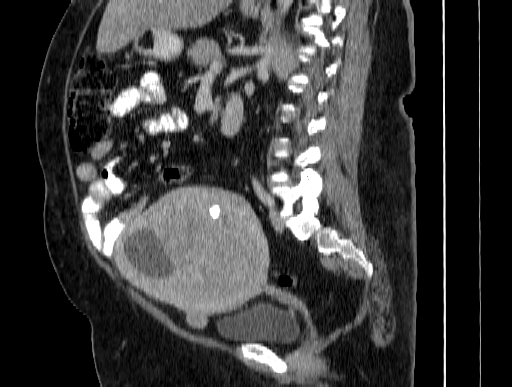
Sagittal reformat of a contrast-enhanced CT, soft-tissue window (W 350, L 50).
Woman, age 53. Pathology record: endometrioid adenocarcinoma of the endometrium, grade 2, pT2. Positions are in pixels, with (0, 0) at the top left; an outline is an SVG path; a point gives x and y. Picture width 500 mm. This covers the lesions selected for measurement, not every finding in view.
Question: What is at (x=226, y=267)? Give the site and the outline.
Answer: Uterus with the tumor inside it, 195 × 138 mm; outline M198 184L221 187L246 200L254 212L267 246L268 265L265 277L269 284L281 289L285 294L292 295L303 308L298 309L282 303L263 291L235 309L213 314L208 317L203 327L193 328L186 321L187 314L166 301L150 297L126 278L114 257L115 243L123 230L163 194L178 187H194Z.